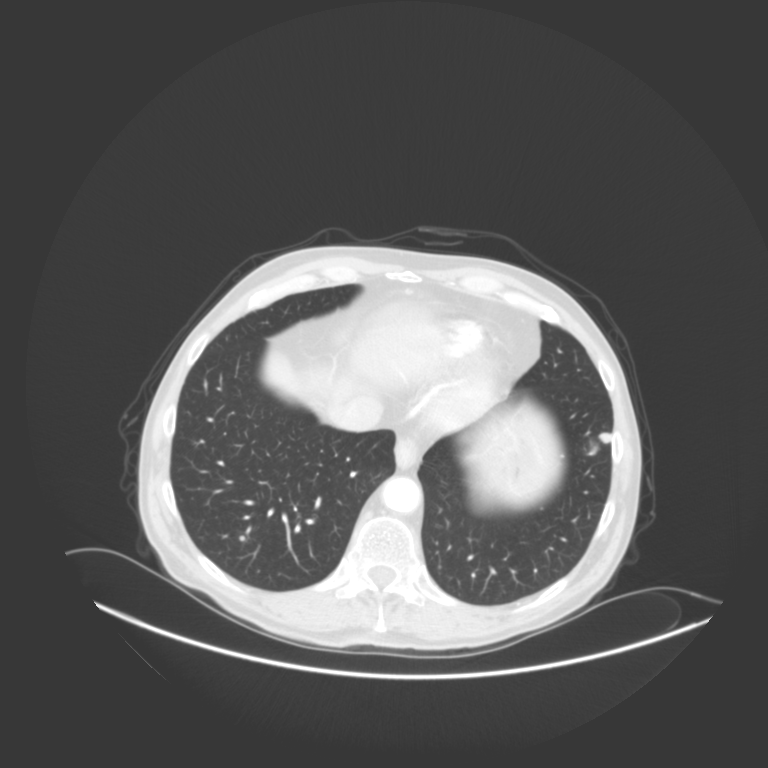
Picture 1: CT, axial slice through the chest, lung window (W 1500, L −600), mean of 3 thin slices.
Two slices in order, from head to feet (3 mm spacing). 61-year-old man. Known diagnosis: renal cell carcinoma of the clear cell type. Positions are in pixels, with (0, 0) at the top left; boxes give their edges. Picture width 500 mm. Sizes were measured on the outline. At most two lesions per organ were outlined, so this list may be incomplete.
- Outer part of the lesion in the left lung: 8 mm in long axis; box (left=588, top=445, right=597, bottom=455)
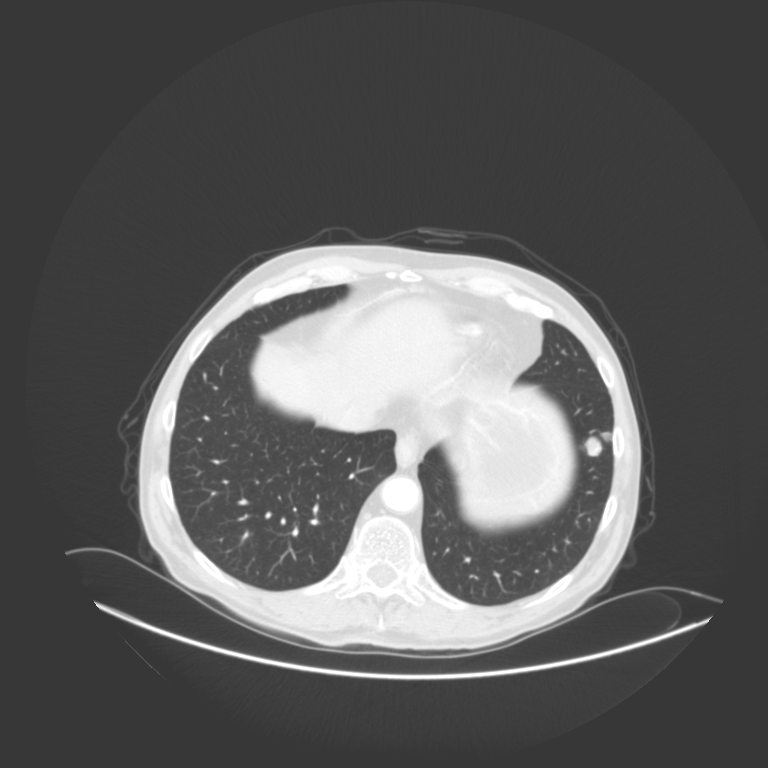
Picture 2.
- Lesion in the left lung: 13 × 11 mm; box (left=585, top=437, right=602, bottom=455)